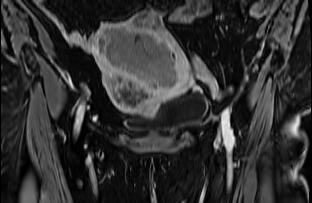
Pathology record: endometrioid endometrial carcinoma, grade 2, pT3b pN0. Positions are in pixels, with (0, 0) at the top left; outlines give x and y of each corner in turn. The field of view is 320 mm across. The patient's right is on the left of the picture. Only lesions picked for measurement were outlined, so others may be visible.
[{"finding": "tumor-bearing uterus", "details": "12.8 × 10.5 cm", "outline": "<outline>140 10 153 10 161 15 163 26 186 57 193 79 203 92 186 91 175 100 162 103 155 118 126 114 114 107 92 51 92 37 100 23 126 21</outline>"}]
Coronal reformat of a post-contrast fat-suppressed T1-weighted MRI.